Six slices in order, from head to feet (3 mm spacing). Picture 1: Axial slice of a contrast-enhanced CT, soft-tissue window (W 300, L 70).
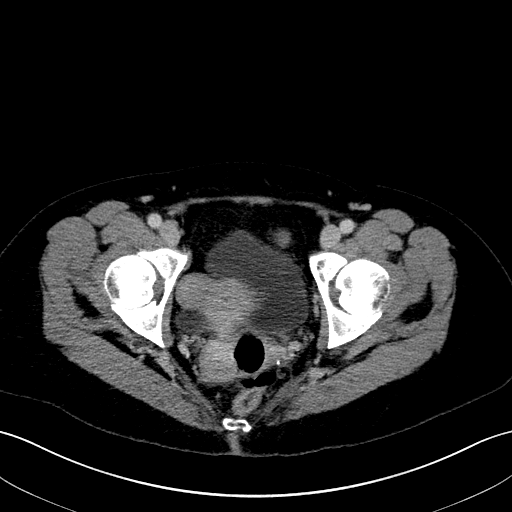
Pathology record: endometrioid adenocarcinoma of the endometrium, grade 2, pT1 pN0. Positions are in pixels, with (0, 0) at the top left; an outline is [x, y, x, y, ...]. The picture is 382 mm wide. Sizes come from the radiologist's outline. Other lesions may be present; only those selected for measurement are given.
The picture shows the uterus (wall and tumor together), 86 × 52 mm, averaging 75 HU; outline [194, 272, 201, 272, 214, 279, 235, 277, 254, 289, 258, 296, 255, 309, 238, 328, 229, 347, 234, 374, 229, 381, 208, 383, 202, 380, 199, 352, 205, 343, 214, 339, 216, 333, 207, 326, 203, 314, 184, 308, 176, 300, 178, 282].
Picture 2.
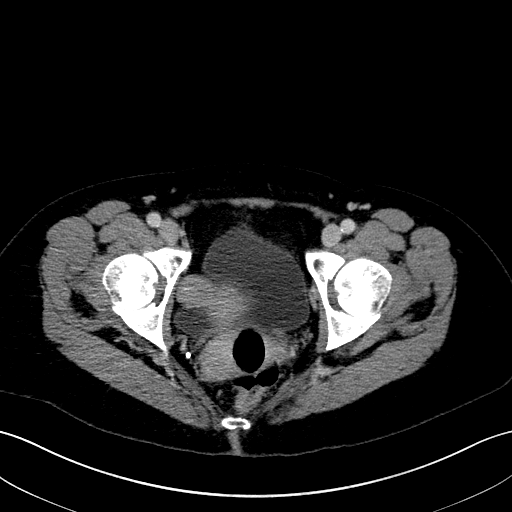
The uterus (wall and tumor together) is seen (84 × 42 mm, about 70 HU); outline [189, 274, 200, 274, 215, 285, 236, 287, 248, 299, 247, 312, 231, 332, 228, 347, 231, 375, 226, 380, 209, 381, 201, 375, 203, 353, 215, 332, 205, 309, 185, 306, 177, 298, 179, 283].
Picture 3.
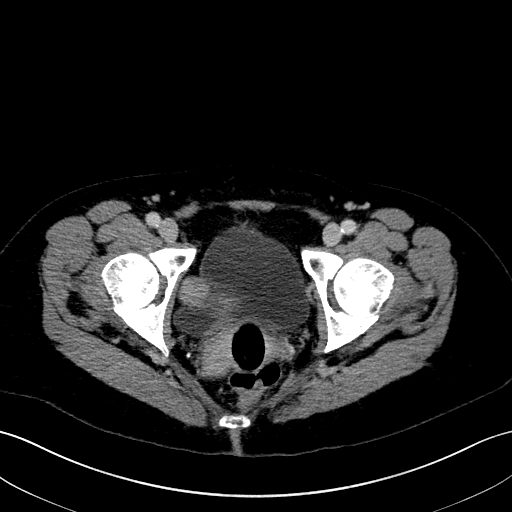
The picture shows the uterus, 79 × 30 mm, averaging 60 HU; outline [189, 276, 201, 278, 214, 293, 233, 296, 240, 303, 240, 308, 231, 319, 223, 346, 223, 357, 228, 370, 221, 376, 204, 377, 201, 374, 202, 353, 217, 329, 217, 318, 212, 310, 192, 307, 181, 299, 180, 287].
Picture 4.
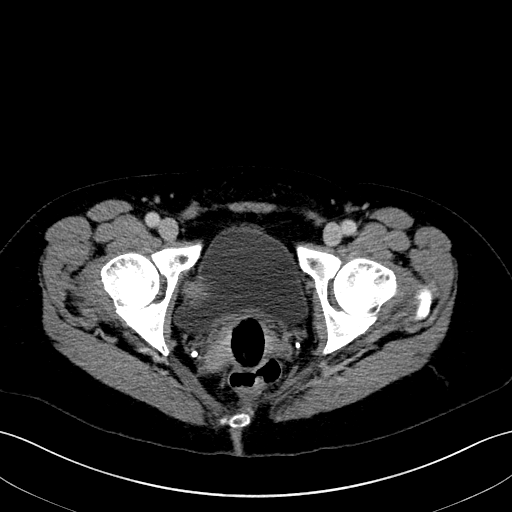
The edge of the uterus (part 1 of 2) is seen (19 × 18 mm); outline [193, 281, 198, 281, 203, 283, 206, 288, 206, 295, 205, 299, 201, 303, 190, 303, 185, 300, 183, 295, 183, 289, 187, 283]. The edge of the uterus (part 2 of 2) is seen (48 mm in long axis); outline [227, 314, 235, 314, 221, 341, 224, 364, 218, 370, 208, 371, 203, 366, 203, 355, 211, 344, 223, 318].
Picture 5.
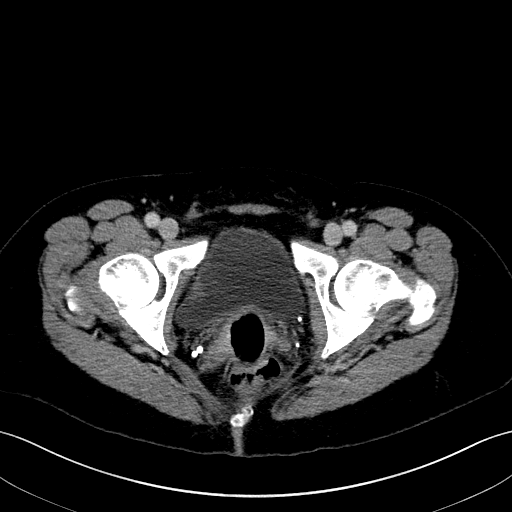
Outer part of the uterus (part 1 of 2): 13 mm in long axis; outline [192, 282, 200, 282, 203, 284, 204, 287, 203, 295, 193, 296, 190, 293, 190, 286]. The picture shows the outer part of the uterus (part 2 of 2), 25 mm in long axis; outline [217, 339, 219, 339, 222, 342, 222, 348, 224, 354, 224, 360, 223, 362, 216, 367, 207, 369, 203, 366, 202, 360, 203, 355, 207, 348].
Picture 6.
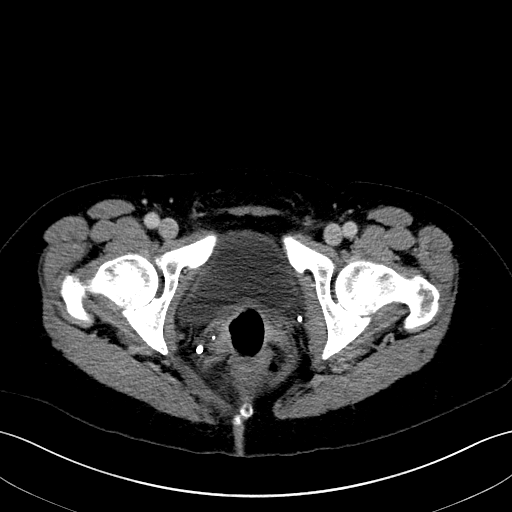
The picture shows the edge of the uterus, 17 × 12 mm; outline [219, 333, 222, 333, 227, 346, 227, 350, 223, 353, 213, 353, 210, 351, 210, 347, 215, 339, 217, 338].